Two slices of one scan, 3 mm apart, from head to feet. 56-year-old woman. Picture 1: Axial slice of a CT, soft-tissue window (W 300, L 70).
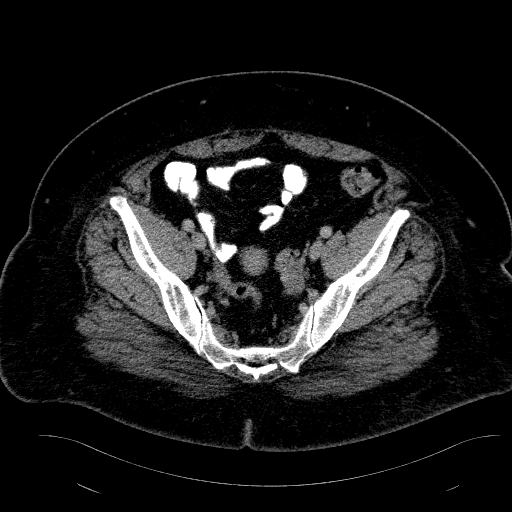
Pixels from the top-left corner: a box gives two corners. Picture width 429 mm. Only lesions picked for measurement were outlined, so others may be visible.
FINDINGS: Edge of the outlined region in the uterus: 1.0 × 0.8 cm; box x1=246 y1=251 x2=257 y2=260.
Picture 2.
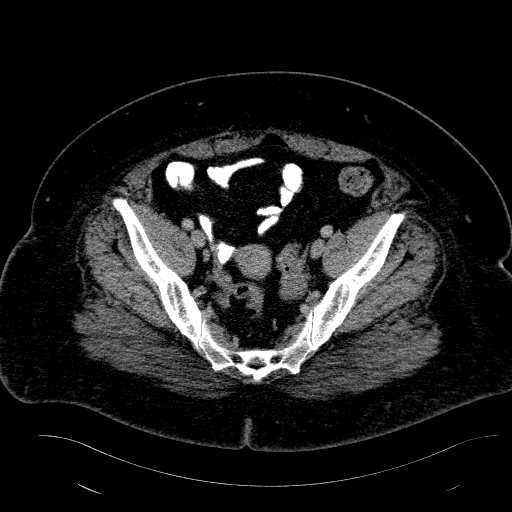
FINDINGS: The picture shows the outlined region in the uterus, 1.5 × 1.2 cm; box x1=242 y1=250 x2=258 y2=265.